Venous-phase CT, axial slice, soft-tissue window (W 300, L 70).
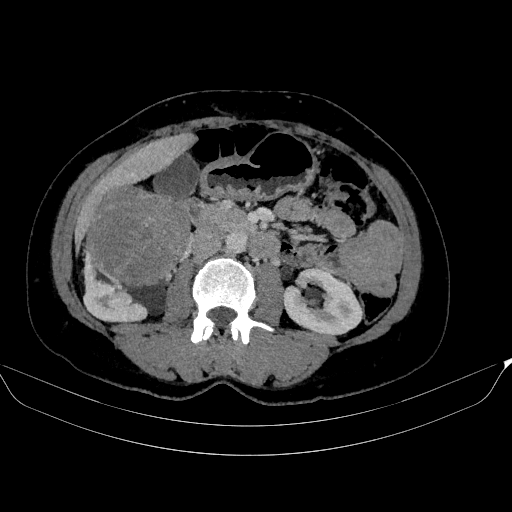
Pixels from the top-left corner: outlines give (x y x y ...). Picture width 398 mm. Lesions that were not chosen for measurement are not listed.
[{"finding": "mass in the right kidney", "details": "83 mm in long axis", "outline": "(117 186 136 186 169 198 183 207 188 218 189 236 182 254 155 282 137 284 112 277 98 269 89 256 86 237 93 208 103 193)"}]
Pathology of the mass in the right kidney: clear cell renal cell carcinoma.